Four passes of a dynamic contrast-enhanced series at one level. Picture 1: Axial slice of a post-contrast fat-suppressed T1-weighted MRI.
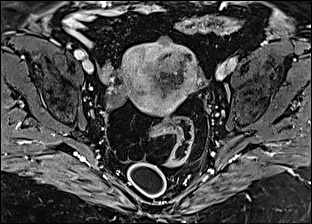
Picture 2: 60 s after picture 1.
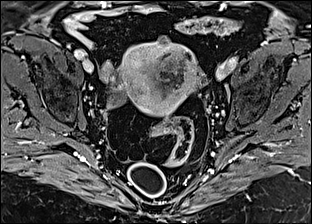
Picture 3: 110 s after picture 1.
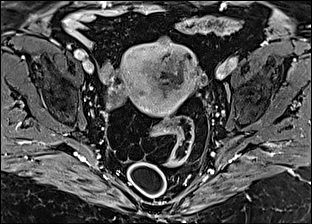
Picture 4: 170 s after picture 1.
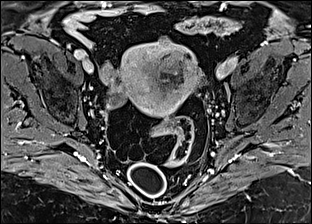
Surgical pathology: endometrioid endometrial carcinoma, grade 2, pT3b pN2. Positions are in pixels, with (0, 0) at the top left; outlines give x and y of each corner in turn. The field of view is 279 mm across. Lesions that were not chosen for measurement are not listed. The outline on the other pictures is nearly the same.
The picture shows the uterus with the tumor inside it, 7.2 × 7.0 cm; <outline>166 37 193 52 198 72 194 89 170 114 159 117 144 113 128 97 121 77 121 60 131 47</outline>.